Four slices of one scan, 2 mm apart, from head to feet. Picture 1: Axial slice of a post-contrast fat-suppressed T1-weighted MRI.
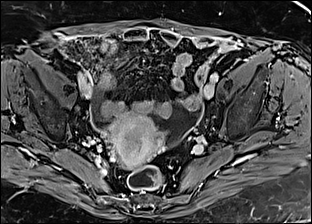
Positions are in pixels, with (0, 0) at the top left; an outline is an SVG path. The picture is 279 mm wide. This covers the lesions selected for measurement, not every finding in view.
The picture shows the uterus (wall and tumor together), 52 × 50 mm; outline M128 112H137L148 116L163 132L164 143L143 164L127 169L120 166L113 154L109 134L119 117Z.
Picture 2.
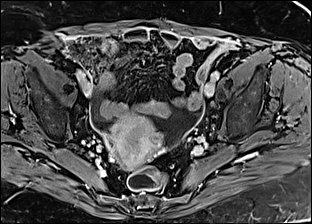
The uterus (wall and tumor together) is seen (52 × 48 mm); outline M128 113L149 118L163 140L159 151L134 169H123L112 152L110 137L113 125Z.
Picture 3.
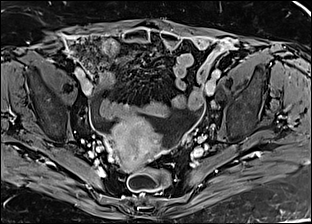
The picture shows the uterus (wall and tumor together), 51 × 45 mm; outline M132 116L142 117L160 136V146L157 154L133 171H124L115 153L112 131L121 120Z.
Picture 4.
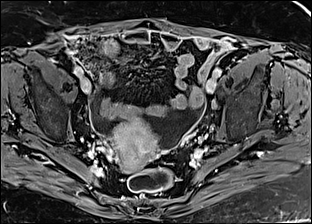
The uterus (wall and tumor together) is seen (51 × 42 mm); outline M142 119L158 136L157 152L142 169L126 173L121 167L113 137L114 128L121 122Z.
The tumor in the uterus proved to be endometrioid endometrial carcinoma.